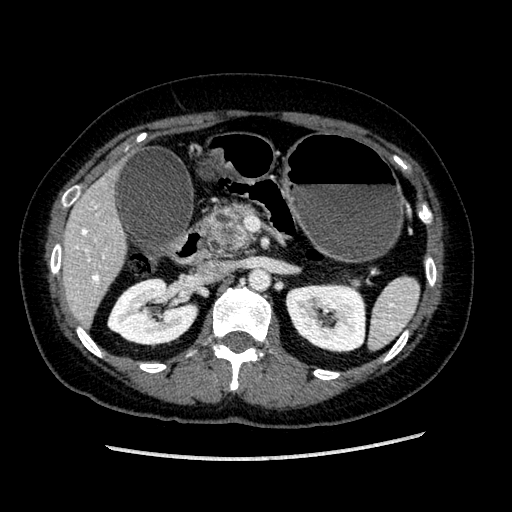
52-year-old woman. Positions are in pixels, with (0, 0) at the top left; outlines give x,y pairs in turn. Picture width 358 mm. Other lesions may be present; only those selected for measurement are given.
- Pancreatic head mass: 19 mm in long axis, mean 100 HU; outline (237,225,243,233,242,241,234,247,223,245,218,237,218,231,222,227)
The pancreatic head mass proved to be ductal adenocarcinoma of the pancreas.
Venous-phase CT, axial slice, soft-tissue window (W 400, L 90).